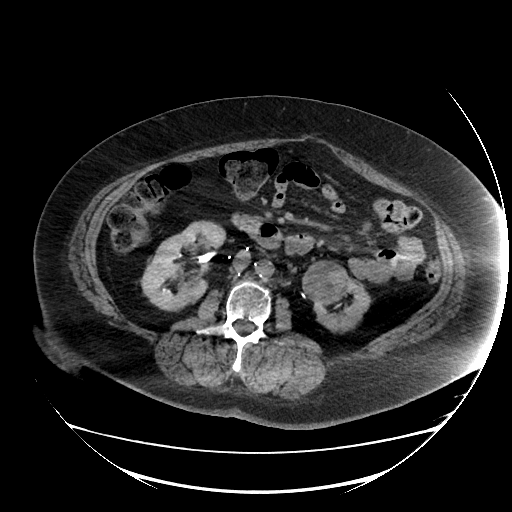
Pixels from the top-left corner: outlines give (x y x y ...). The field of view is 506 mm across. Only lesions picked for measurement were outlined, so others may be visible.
The picture shows a mass in the left kidney, 4.7 cm in long axis, averaging 35 HU; outline (323 260 332 260 342 265 348 277 348 286 345 293 330 304 317 303 306 296 302 287 302 278 306 270 313 263).
The mass in the left kidney proved to be clear cell renal cell carcinoma.
Axial slice of a contrast-enhanced CT, soft-tissue window (W 350, L 50).